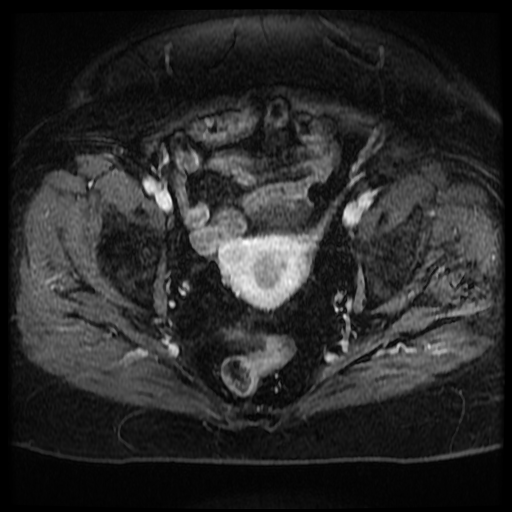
Post-contrast fat-suppressed T1-weighted MRI, axial slice.
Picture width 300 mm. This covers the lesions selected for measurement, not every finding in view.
The picture shows the outlined region in the uterus, 21 × 17 mm. A uterine tumor is seen (28 × 23 mm).
Tissue diagnosis of the uterine tumor: endometrioid endometrial carcinoma.